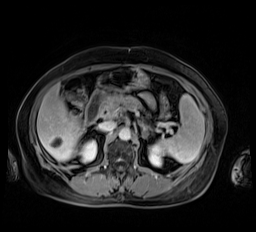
Picture 1: Post-contrast fat-suppressed T1-weighted MRI, axial slice.
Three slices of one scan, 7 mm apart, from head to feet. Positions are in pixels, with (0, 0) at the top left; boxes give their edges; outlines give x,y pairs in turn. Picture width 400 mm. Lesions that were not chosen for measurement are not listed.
Measured lesions: Lesion in the liver: 23 × 16 mm; outline (57,137,62,138,62,144,59,147,53,147,49,144,53,139). Lesion in the left adrenal gland: 18 × 11 mm; box (left=142, top=127, right=149, bottom=137).
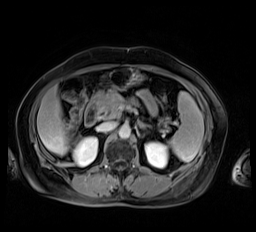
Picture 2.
A mass in the pancreas is seen (35 × 33 mm); outline (110,93,118,94,122,96,124,99,124,101,120,103,117,112,113,113,111,112,107,106,103,103,103,97,105,94).
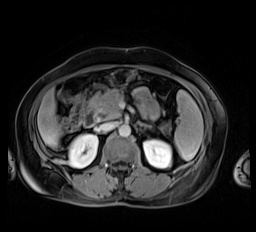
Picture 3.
Mass in the pancreas: 41 × 36 mm; outline (109,90,117,90,120,93,120,96,117,101,117,105,121,110,121,112,117,114,108,112,105,109,100,108,98,104,98,101,100,96).